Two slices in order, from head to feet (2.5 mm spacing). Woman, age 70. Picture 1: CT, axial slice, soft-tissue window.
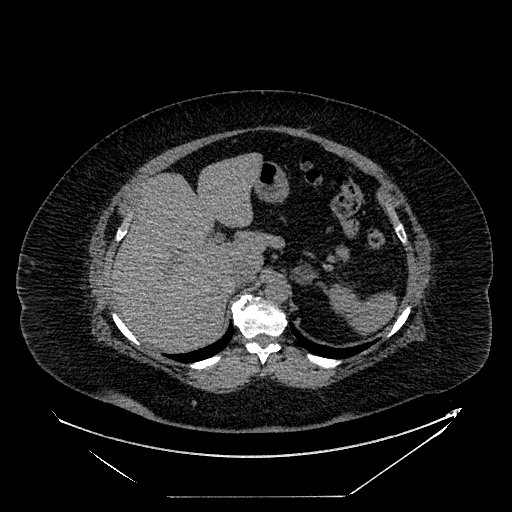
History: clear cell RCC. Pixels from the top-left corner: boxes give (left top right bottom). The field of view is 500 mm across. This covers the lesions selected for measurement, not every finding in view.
A lesion in the left adrenal gland is seen (20 mm in long axis); box (294 267 312 283).
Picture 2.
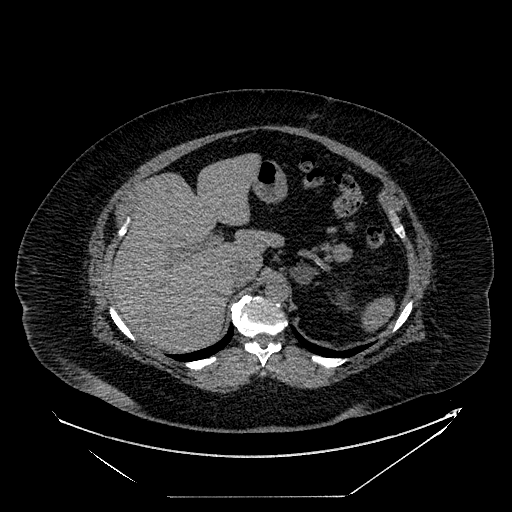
The picture shows a lesion in the left adrenal gland, 22 × 19 mm; box (292 266 313 284).